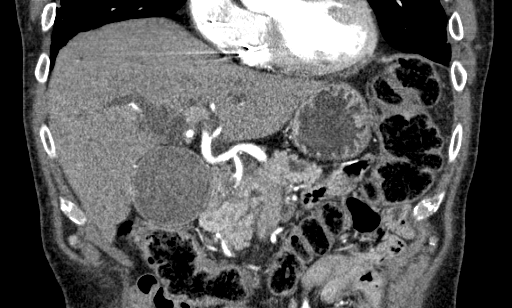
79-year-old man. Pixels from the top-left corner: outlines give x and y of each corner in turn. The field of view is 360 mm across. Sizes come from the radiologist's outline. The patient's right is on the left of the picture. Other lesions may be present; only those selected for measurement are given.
[{"finding": "tumor in the head of the pancreas", "details": "44 × 39 mm", "outline": "<outline>221 195 260 196 255 199 264 201 257 203 258 206 247 209 253 213 248 218 257 219 250 227 251 228 243 229 251 231 247 240 250 242 249 246 240 249 228 245 231 242 225 236 213 232 224 230 223 222 210 220 206 217 208 214 203 213 207 211 205 209 208 200 213 199 210 198 219 198</outline>"}]
The tumor in the head of the pancreas proved to be ductal adenocarcinoma of the pancreas.
Coronal reformat of a contrast-enhanced CT (arterial phase), soft-tissue window.